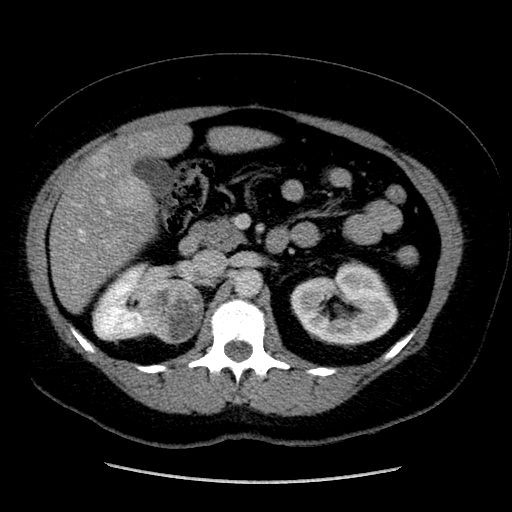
Contrast-enhanced CT, axial slice, soft-tissue window.
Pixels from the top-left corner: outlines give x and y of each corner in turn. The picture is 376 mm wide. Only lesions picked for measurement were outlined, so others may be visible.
Measured lesions:
- Hepatic lesion: 2.8 cm in long axis; <outline>128 176 133 176 143 180 146 183 150 195 150 202 147 207 141 209 134 209 127 207 123 203 119 193 119 186 124 178</outline>
- Mass in the right kidney: 5.0 × 4.8 cm; <outline>180 278 198 288 204 298 202 321 198 330 184 340 170 341 158 336 146 328 140 316 140 297 144 288 156 279</outline>